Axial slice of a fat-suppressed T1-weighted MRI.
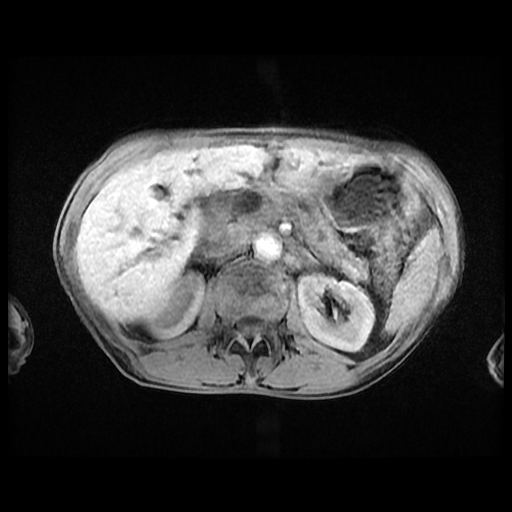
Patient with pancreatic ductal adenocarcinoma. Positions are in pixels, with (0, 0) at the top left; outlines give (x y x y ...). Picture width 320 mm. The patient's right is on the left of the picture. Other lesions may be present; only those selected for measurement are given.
FINDINGS: Region outlined as the pancreatic duct: 31 mm in long axis; outline (295 201 305 204 314 211 318 226 324 234 323 242 320 242 317 238 314 221 309 213 297 206).